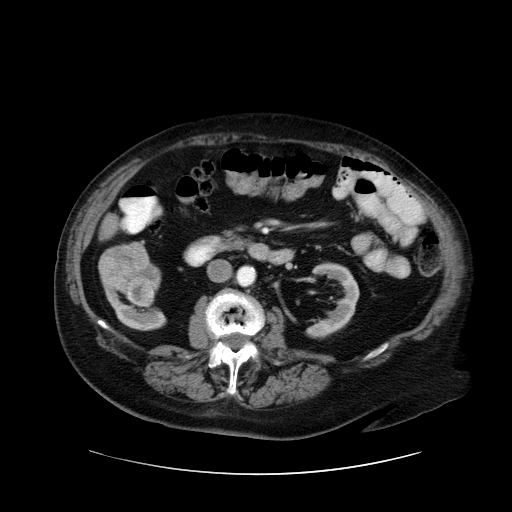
Picture 1: Contrast-enhanced CT, axial slice, soft-tissue window (W 350, L 50).
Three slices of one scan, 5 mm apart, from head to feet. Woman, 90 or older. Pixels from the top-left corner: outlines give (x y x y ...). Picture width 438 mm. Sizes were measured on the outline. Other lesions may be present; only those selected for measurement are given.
Selected for measurement: A tumor in the right kidney is seen (5.7 cm in long axis, averaging 80 HU); outline (138 243 147 249 149 261 160 272 160 285 156 287 145 278 135 277 130 281 126 293 117 290 118 298 113 298 101 278 101 256 110 247).
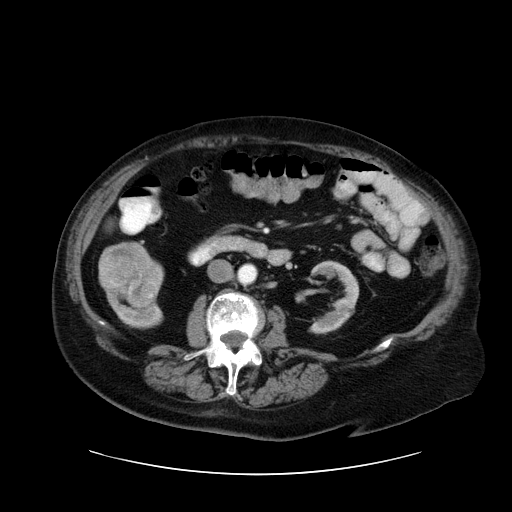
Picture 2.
Tumor in the right kidney: 6.2 × 5.4 cm, about 85 HU; outline (136 242 147 251 150 259 161 265 162 279 153 302 133 306 122 296 117 300 117 309 109 302 100 281 99 257 110 245).
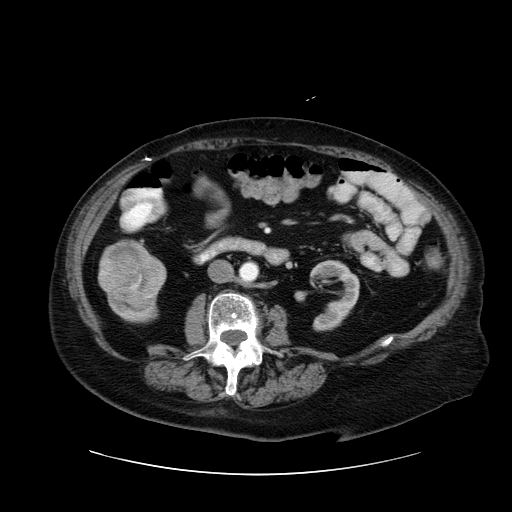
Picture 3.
The picture shows a tumor in the right kidney, 6.8 × 5.8 cm, about 80 HU; outline (124 239 139 241 150 254 162 262 166 271 165 279 150 308 137 316 121 315 111 307 98 280 98 265 102 252 109 245).
Pathology of the tumor in the right kidney: clear cell renal cell carcinoma.